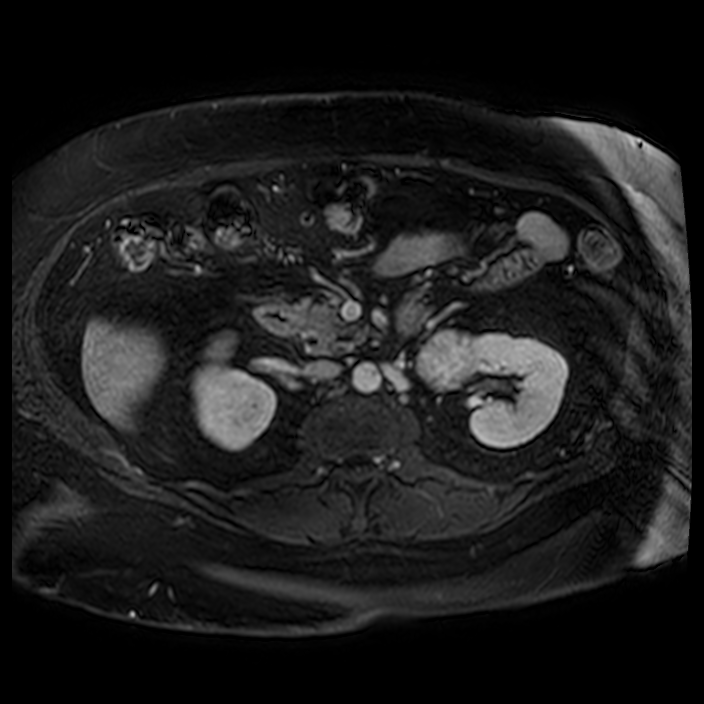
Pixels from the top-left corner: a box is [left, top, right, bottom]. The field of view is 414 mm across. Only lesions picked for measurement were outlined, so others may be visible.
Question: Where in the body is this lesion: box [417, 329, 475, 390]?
Answer: Tumor in the left kidney, 3.9 × 3.4 cm.
Tissue diagnosis of the tumor in the left kidney: clear cell RCC.
Axial slice of a post-contrast fat-suppressed T1-weighted MRI.